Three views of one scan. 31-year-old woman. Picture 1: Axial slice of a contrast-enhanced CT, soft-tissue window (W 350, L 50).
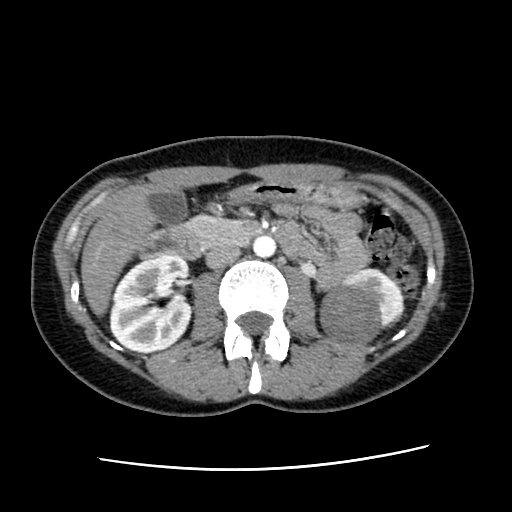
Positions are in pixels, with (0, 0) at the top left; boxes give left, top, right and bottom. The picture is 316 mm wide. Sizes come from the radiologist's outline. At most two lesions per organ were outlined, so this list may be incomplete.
- Tumor in the left kidney: 41 × 38 mm; <box>318 284 381 344</box>
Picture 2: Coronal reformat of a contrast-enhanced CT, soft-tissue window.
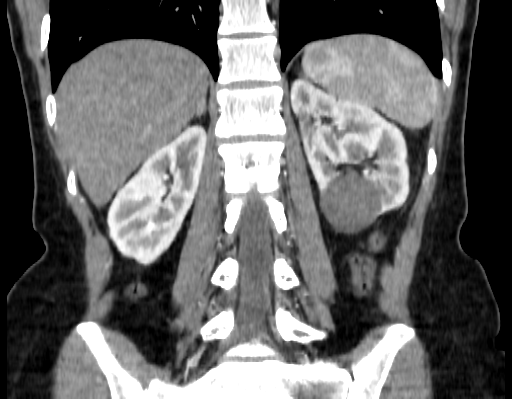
- Tumor in the left kidney: 39 × 36 mm; <box>319 176 381 232</box>
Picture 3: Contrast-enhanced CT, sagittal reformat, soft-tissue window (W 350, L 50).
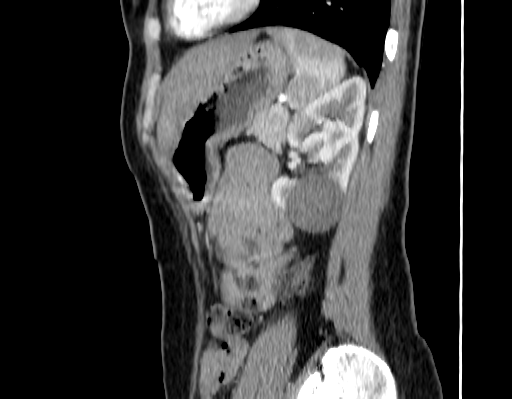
- Tumor in the left kidney: 39 mm in long axis; <box>284 176 345 232</box>
Over the whole scan the tumor in the left kidney measures 41 × 38 mm across and 35 mm from top to bottom, about 27 mL. Its size fits the recorded stage, pT1b.
Tissue diagnosis of the tumor in the left kidney: renal cell carcinoma of the clear cell type.